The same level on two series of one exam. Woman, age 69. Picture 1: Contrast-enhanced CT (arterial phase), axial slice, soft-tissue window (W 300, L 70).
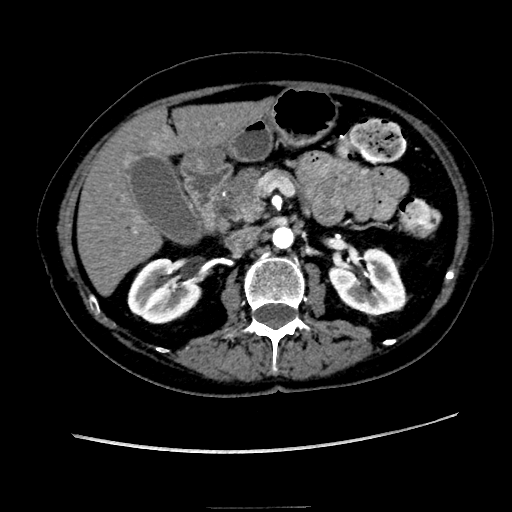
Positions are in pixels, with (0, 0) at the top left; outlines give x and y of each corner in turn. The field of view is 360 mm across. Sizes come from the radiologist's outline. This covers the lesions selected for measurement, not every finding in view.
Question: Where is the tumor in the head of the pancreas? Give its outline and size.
Answer: <outline>257 168 259 175 250 197 245 204 242 215 229 219 217 217 217 193 242 171</outline>, 4.4 × 2.2 cm, averaging 55 HU.
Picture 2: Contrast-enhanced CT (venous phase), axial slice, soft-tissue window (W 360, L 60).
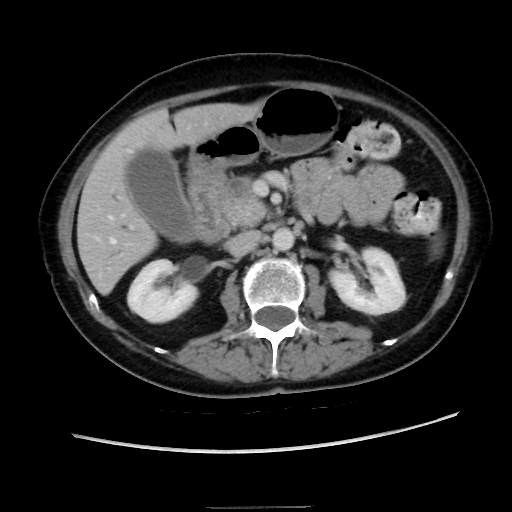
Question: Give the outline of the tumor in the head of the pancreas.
Answer: <outline>228 182 244 183 253 196 269 208 264 219 252 225 234 226 218 208 215 200 216 188</outline>, 4.0 cm in long axis, mean 90 HU.
The tumor in the head of the pancreas measures 55 HU on picture 1 (arterial phase) and 90 HU on picture 2 (venous phase).
Tissue diagnosis of the tumor in the head of the pancreas: ductal adenocarcinoma of the pancreas.